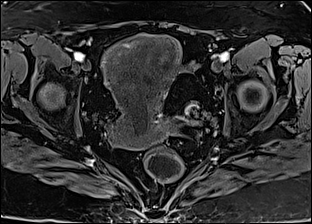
Picture 1: Axial slice of a post-contrast fat-suppressed T1-weighted MRI.
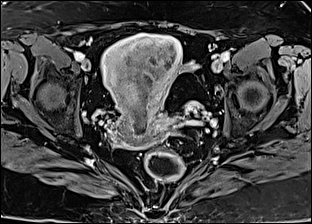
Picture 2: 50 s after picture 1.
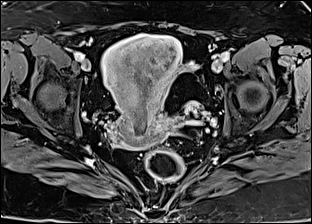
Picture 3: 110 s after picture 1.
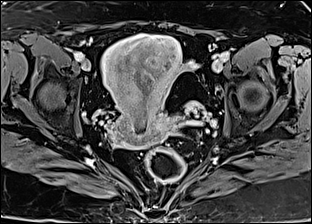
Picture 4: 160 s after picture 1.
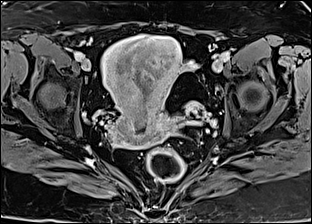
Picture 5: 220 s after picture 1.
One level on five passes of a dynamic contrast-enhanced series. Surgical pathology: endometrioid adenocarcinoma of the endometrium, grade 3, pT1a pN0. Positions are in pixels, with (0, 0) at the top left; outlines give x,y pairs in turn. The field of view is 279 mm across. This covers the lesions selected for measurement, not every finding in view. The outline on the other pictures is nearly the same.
- Tumor-bearing uterus: 98 × 68 mm; outline (133,35,169,36,179,44,181,66,159,113,153,132,145,139,133,139,124,130,121,115,113,97,104,84,101,68,102,55,110,45)
Compared with picture 1, the tumor-bearing uterus has a signal of 2.2× on picture 2, 2.3× on picture 3, 2.3× on picture 4 and 2.3× on picture 5.